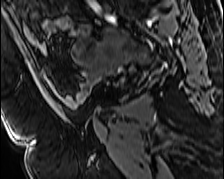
Post-contrast fat-suppressed T1-weighted MRI, sagittal reformat.
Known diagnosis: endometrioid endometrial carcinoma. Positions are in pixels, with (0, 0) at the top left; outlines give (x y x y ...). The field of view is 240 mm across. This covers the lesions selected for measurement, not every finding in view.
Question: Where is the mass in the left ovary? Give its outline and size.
Answer: Outline (109 26 122 28 131 38 124 43 119 66 108 74 78 64 71 55 77 39 92 37 98 43 106 42 103 32), 68 × 45 mm.